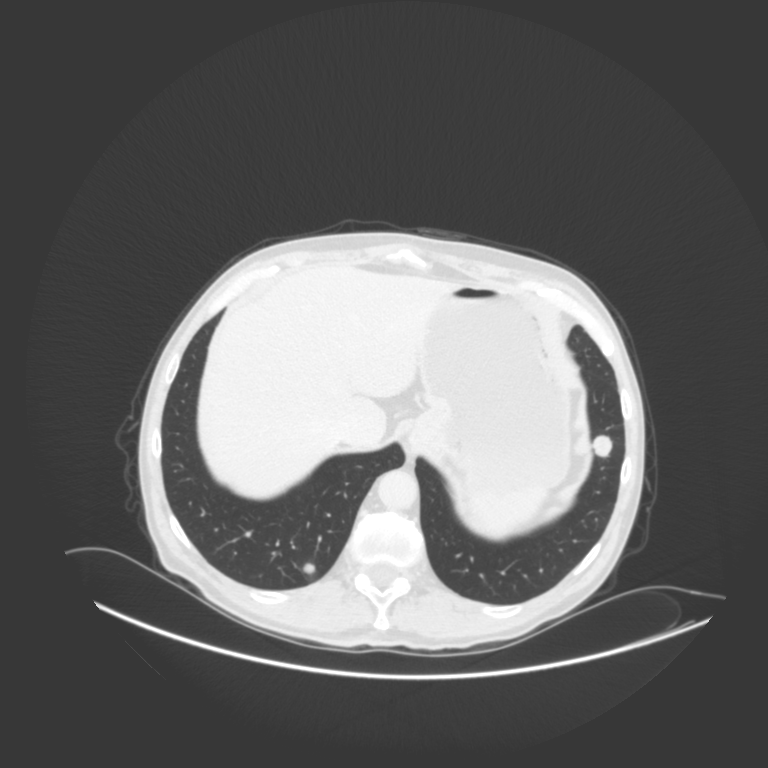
Picture 1: Axial slice of a CT through the chest, lung window (W 1500, L −600).
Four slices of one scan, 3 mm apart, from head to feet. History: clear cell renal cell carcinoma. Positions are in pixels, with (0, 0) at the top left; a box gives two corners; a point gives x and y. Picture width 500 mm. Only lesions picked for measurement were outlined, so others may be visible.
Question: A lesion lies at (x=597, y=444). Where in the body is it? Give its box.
Answer: Lesion in the left lung (no. 1), 15 × 12 mm; box x1=593 y1=435 x2=611 y2=456.
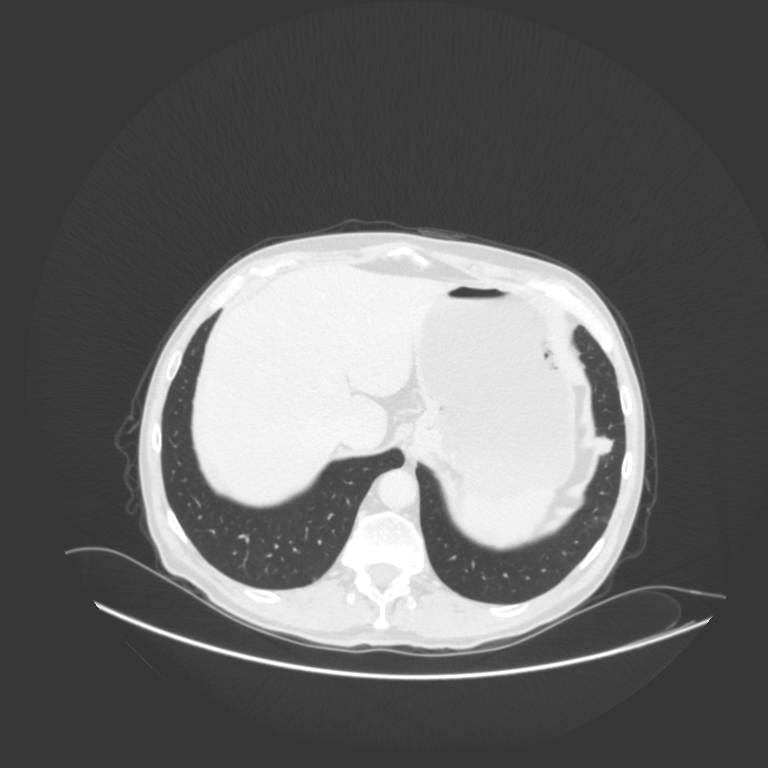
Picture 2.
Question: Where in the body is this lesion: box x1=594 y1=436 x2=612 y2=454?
Answer: Lesion in the left lung (no. 1), 13 mm in long axis.
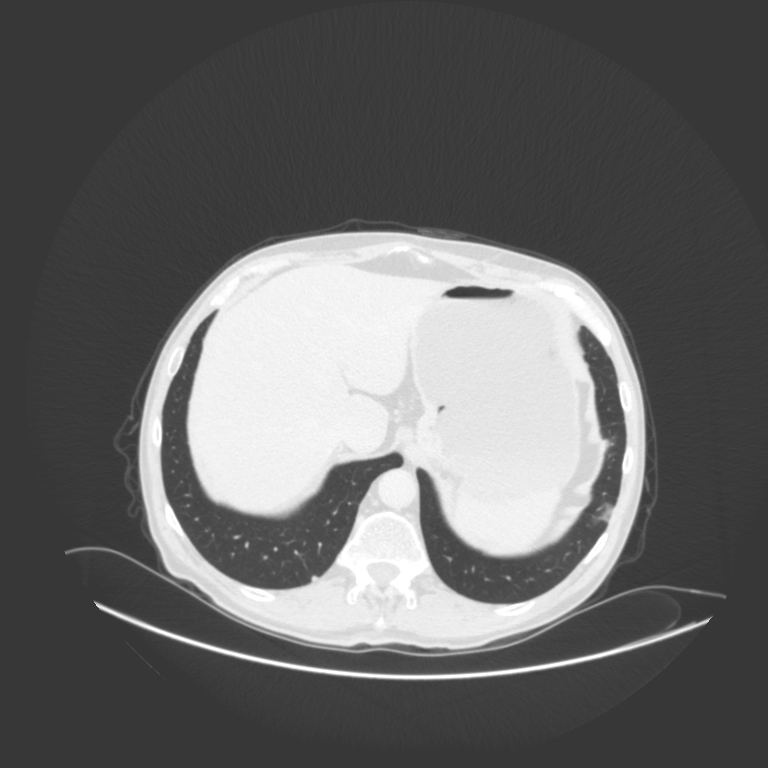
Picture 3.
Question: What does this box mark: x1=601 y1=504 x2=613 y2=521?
Answer: Lesion in the left lung (no. 2), 12 mm in long axis.
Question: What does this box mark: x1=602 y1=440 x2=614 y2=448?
Answer: Outer part of the lesion in the left lung (no. 1), 8 × 6 mm.
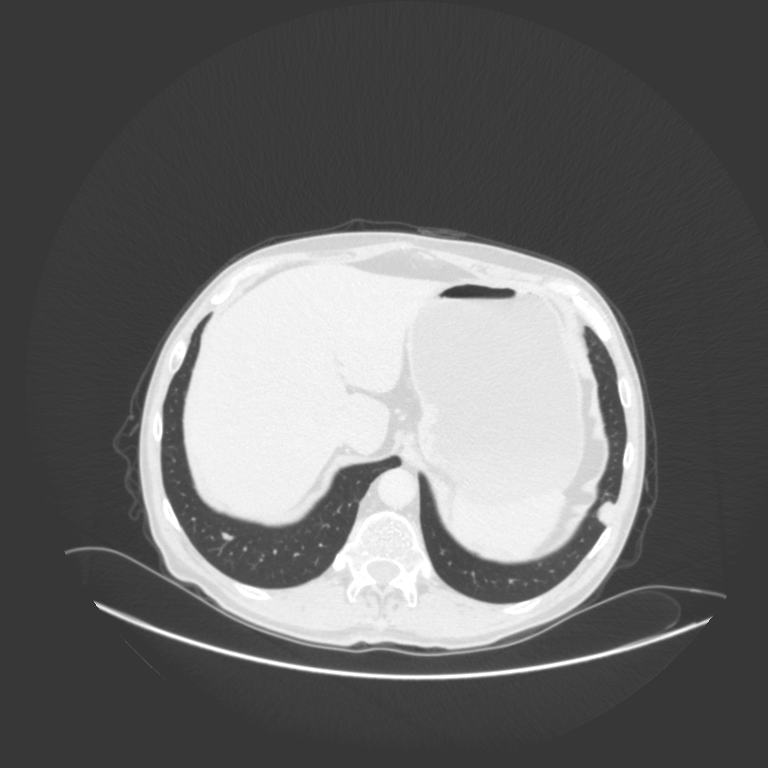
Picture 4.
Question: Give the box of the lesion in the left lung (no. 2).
Answer: Box x1=598 y1=502 x2=615 y2=523, 15 × 12 mm.